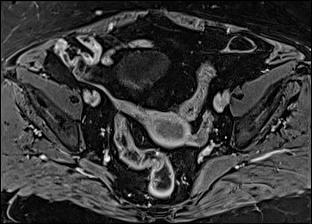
Axial slice of a post-contrast fat-suppressed T1-weighted MRI.
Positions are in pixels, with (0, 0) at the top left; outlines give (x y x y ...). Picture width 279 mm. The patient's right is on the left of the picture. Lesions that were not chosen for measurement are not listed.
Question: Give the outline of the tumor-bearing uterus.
Answer: Outline (154 113 176 114 187 121 190 127 190 137 187 142 177 147 168 147 159 144 149 136 147 131 147 117), 43 mm in long axis.
Pathology of the tumor in the uterus: endometrioid adenocarcinoma of the endometrium.